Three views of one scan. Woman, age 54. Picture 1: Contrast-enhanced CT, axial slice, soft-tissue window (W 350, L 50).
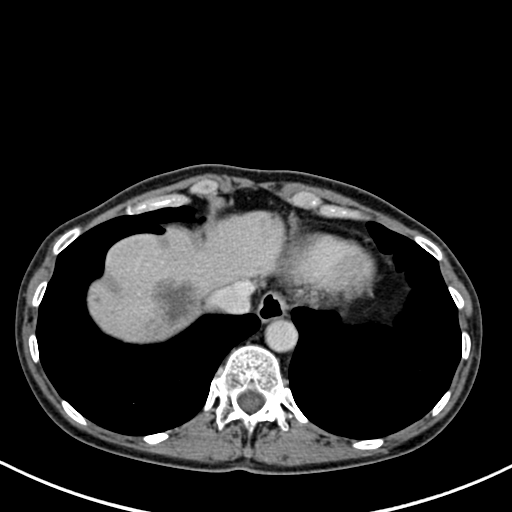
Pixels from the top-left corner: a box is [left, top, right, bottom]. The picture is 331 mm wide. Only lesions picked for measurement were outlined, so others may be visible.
[{"finding": "mass in the liver (no. 1)", "details": "37 × 34 mm", "box": "[149, 275, 201, 328]"}]
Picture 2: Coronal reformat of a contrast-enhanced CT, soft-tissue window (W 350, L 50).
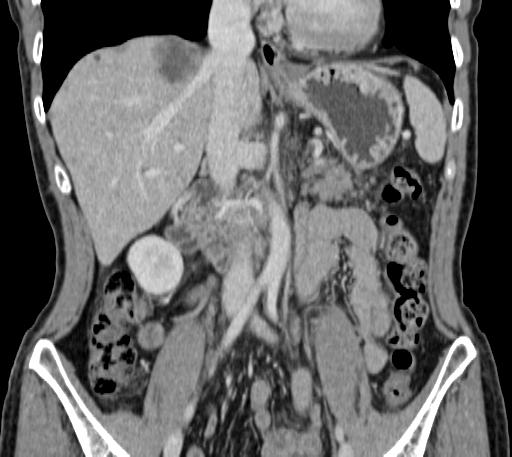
[{"finding": "mass in the liver (no. 1)", "details": "36 × 32 mm", "box": "[148, 35, 201, 85]"}]
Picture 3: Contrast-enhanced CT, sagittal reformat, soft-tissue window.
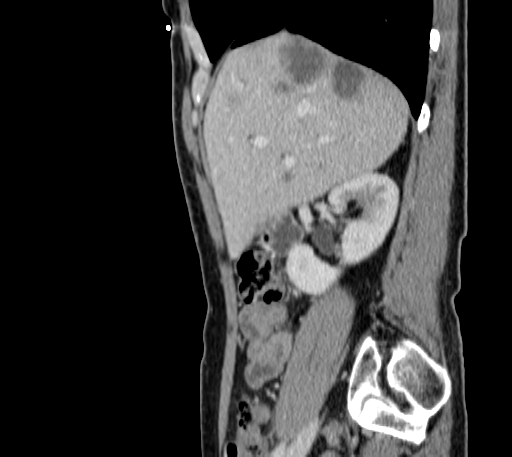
[{"finding": "mass in the liver (no. 1)", "details": "36 × 31 mm", "box": "[274, 35, 328, 85]"}, {"finding": "mass in the liver (no. 2)", "details": "31 × 28 mm", "box": "[325, 60, 368, 101]"}]
Whole mass in the liver (no. 1): 37 × 34 × 33 mm (long axis, short axis, height); volume about 19 mL.